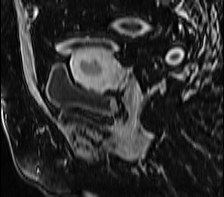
Fat-suppressed T1-weighted MRI, sagittal reformat.
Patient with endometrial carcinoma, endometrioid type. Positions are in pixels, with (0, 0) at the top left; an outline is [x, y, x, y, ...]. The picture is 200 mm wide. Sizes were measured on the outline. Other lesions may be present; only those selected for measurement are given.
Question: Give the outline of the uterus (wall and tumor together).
Answer: Outline [80, 47, 102, 47, 110, 51, 120, 66, 118, 71, 114, 72, 117, 74, 117, 79, 111, 86, 95, 91, 74, 80, 70, 61, 72, 56, 76, 55, 76, 49], 4.6 cm in long axis.